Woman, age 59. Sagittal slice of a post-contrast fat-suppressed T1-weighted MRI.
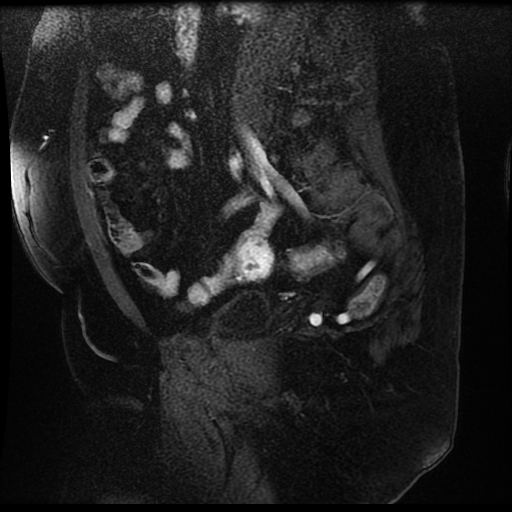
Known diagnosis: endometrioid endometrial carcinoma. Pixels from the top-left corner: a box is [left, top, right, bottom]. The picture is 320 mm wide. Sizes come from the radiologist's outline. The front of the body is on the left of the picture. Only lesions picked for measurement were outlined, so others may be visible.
Uterus (wall and tumor together): 31 mm in long axis; box [231, 234, 274, 282].